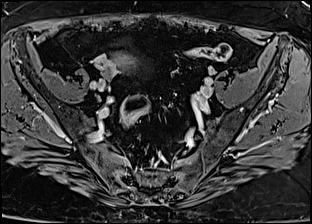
Post-contrast fat-suppressed T1-weighted MRI, axial slice.
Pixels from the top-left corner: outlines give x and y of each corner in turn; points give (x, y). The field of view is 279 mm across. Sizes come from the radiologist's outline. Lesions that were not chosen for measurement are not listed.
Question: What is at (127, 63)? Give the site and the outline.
Answer: Outer part of the uterus, 3.0 × 1.8 cm; <outline>117 49 122 50 134 55 139 63 139 68 137 72 133 74 129 74 122 72 112 60 110 54 110 51</outline>.